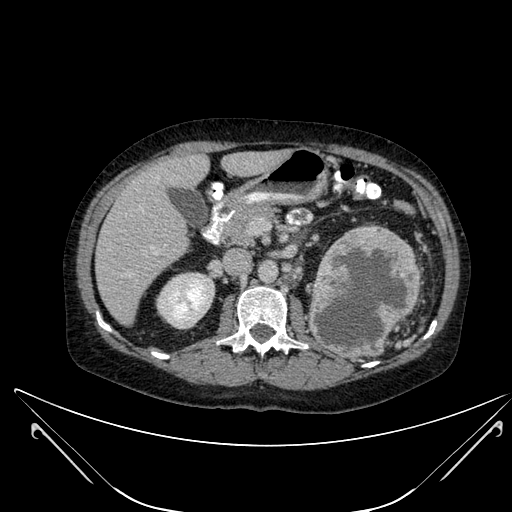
Axial slice of a contrast-enhanced CT (venous phase), soft-tissue window.
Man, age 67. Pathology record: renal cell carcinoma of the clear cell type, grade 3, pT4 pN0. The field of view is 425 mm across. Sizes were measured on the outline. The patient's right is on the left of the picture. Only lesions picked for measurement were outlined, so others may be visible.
Selected for measurement:
- Mass in the left kidney: 111 mm in long axis